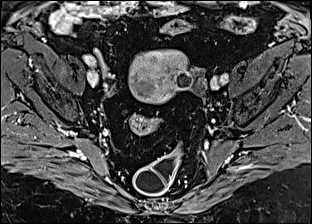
Picture 1: Post-contrast fat-suppressed T1-weighted MRI, axial slice.
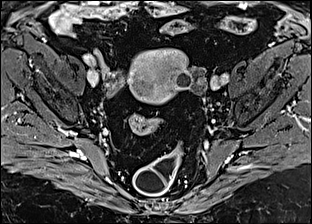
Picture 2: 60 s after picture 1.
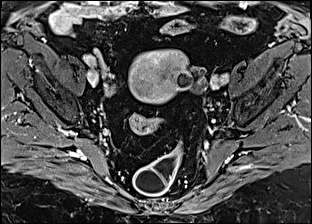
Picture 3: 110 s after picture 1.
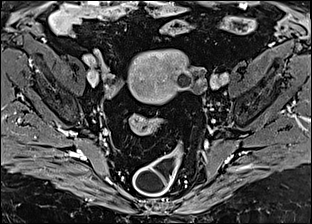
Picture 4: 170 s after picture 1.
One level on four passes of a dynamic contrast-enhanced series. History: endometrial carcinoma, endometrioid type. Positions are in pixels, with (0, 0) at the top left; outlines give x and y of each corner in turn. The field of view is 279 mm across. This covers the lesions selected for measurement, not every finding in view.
The tumor-bearing uterus is seen (61 mm in long axis); <outline>160 49 184 52 188 60 186 68 190 71 189 89 160 104 134 99 127 80 130 63 138 53</outline>.